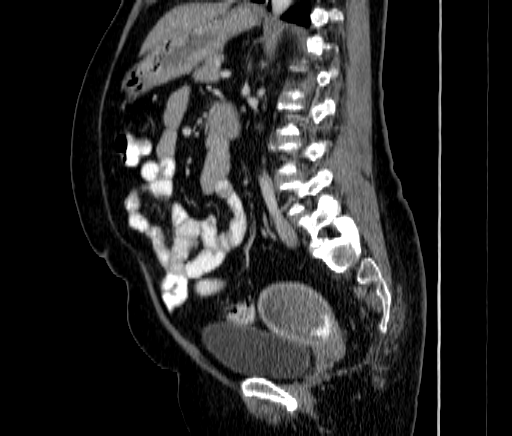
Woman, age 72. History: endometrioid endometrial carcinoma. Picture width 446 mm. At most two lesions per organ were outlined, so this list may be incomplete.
FINDINGS: The uterus (wall and tumor together) is seen (85 × 48 mm, averaging 80 HU).
Contrast-enhanced CT, sagittal reformat, soft-tissue window (W 400, L 90).